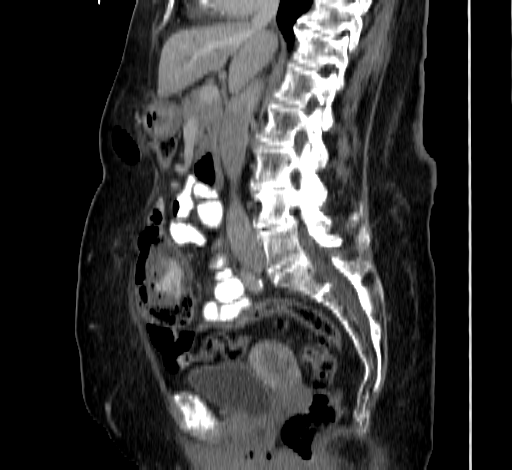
Contrast-enhanced CT, sagittal reformat, soft-tissue window.
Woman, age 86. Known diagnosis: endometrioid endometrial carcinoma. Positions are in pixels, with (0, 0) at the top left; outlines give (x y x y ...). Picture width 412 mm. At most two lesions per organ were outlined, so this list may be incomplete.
[{"finding": "tumor-bearing uterus", "details": "70 × 38 mm", "outline": "(263 339 275 339 290 347 299 366 301 382 309 393 299 412 276 424 270 424 265 419 271 412 276 393 249 364 251 348)"}]